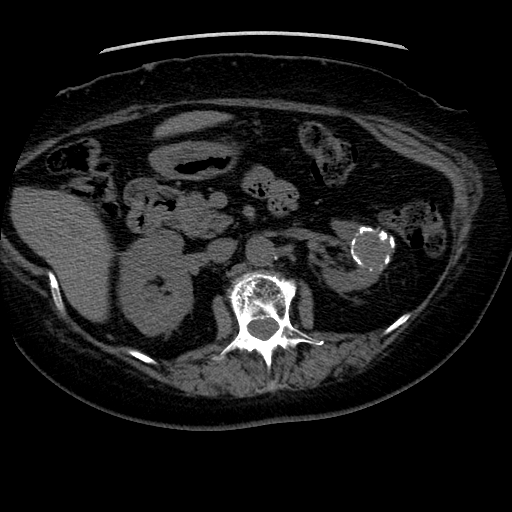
Picture 1: CT, axial slice, soft-tissue window (W 400, L 90).
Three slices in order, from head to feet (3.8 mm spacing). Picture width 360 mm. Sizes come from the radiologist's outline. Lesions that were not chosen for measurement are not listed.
FINDINGS: The picture shows a left renal lesion, 32 mm in long axis, averaging 80 HU.
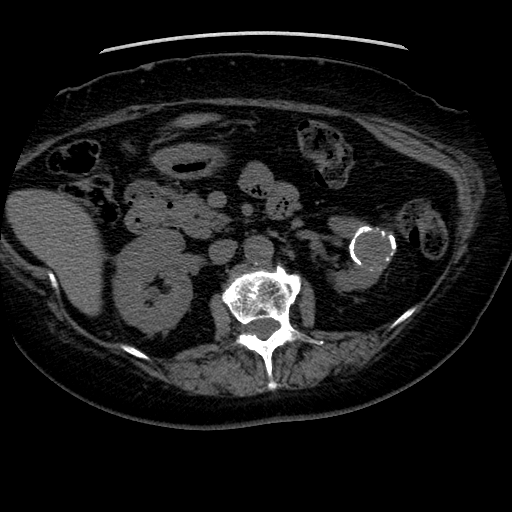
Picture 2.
FINDINGS: Left renal lesion: 35 × 33 mm, averaging 100 HU.
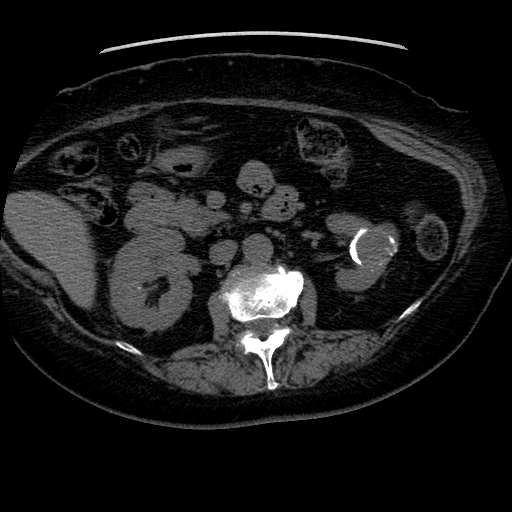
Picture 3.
FINDINGS: A left renal lesion is seen (37 × 31 mm, about 100 HU).